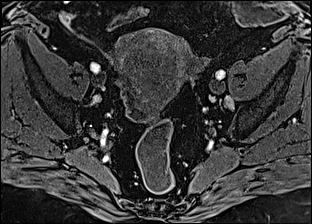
Picture 1: Post-contrast fat-suppressed T1-weighted MRI, axial slice.
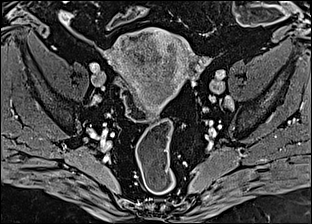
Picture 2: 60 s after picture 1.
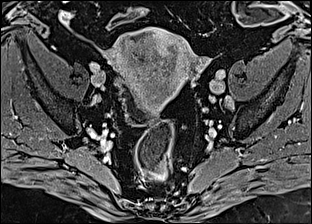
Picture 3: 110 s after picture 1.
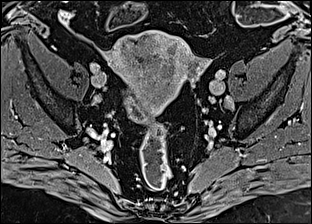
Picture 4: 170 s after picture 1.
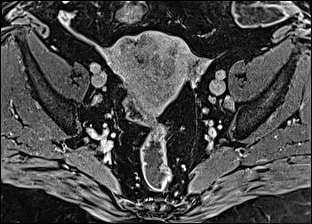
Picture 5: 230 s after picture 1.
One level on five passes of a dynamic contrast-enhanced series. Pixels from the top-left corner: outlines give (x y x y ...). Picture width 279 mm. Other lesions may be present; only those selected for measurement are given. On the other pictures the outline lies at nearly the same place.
The picture shows the uterus with the tumor inside it, 78 × 74 mm; outline (155 31 179 37 189 47 192 64 177 97 157 116 148 114 131 98 108 65 107 50 122 37).
Compared with picture 1, the uterus with the tumor inside it has a signal of 1.7× on picture 2, 1.8× on picture 3, 1.8× on picture 4 and 1.7× on picture 5.
The tumor in the uterus proved to be endometrial carcinoma, endometrioid type.